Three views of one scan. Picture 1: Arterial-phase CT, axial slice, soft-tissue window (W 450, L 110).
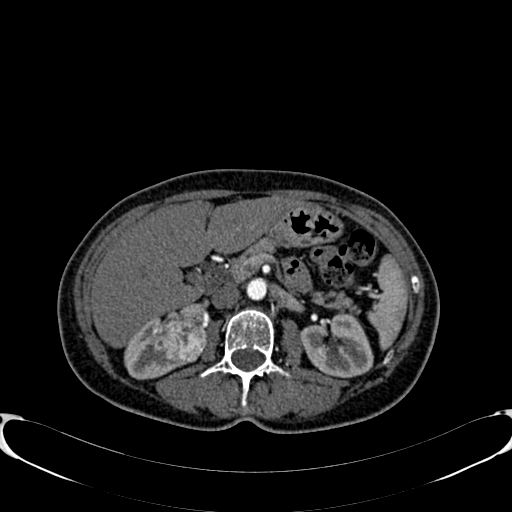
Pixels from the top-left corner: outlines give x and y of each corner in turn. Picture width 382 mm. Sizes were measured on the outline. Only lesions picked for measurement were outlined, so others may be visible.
Selected for measurement:
- Right renal mass: 4.3 cm in long axis, about 125 HU; <outline>169 317 193 317 202 324 207 341 193 361 165 362 155 356 152 346 153 337 158 326</outline>
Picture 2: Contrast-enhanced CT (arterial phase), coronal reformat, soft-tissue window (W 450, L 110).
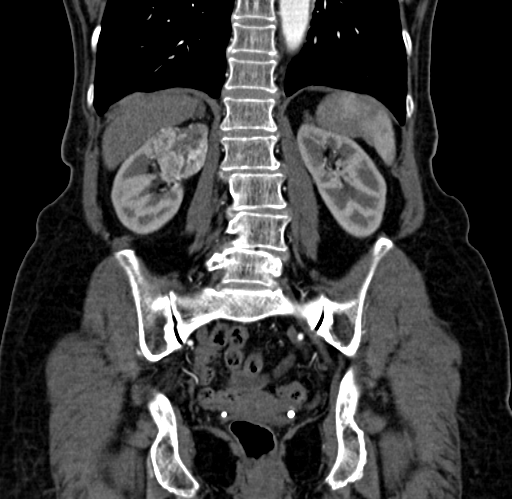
- Right renal mass: 4.3 × 3.8 cm, mean 120 HU; <outline>165 126 173 126 207 146 205 159 192 175 171 176 160 171 151 153 157 132</outline>
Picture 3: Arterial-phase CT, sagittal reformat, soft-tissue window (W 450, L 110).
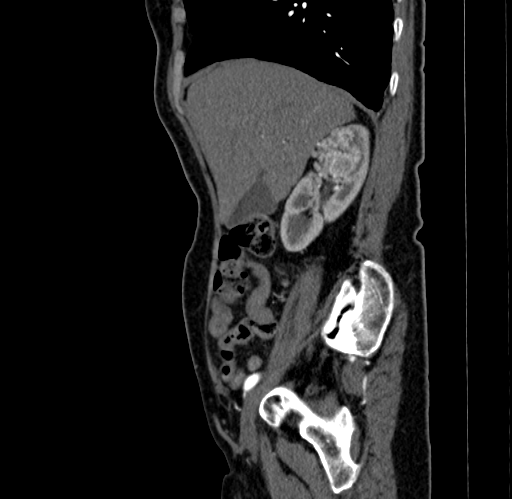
- Right renal mass: 3.9 × 3.4 cm, mean 125 HU; <outline>342 126 354 134 363 148 360 151 363 153 355 171 344 176 332 176 320 168 316 154 320 153 318 147 321 139 328 136 333 129</outline>
In three dimensions the right renal mass is 4.3 × 3.8 × 3.8 cm (long axis, short axis, height), with a volume near 26 mL.
Pathology of the right renal mass: clear cell renal cell carcinoma.